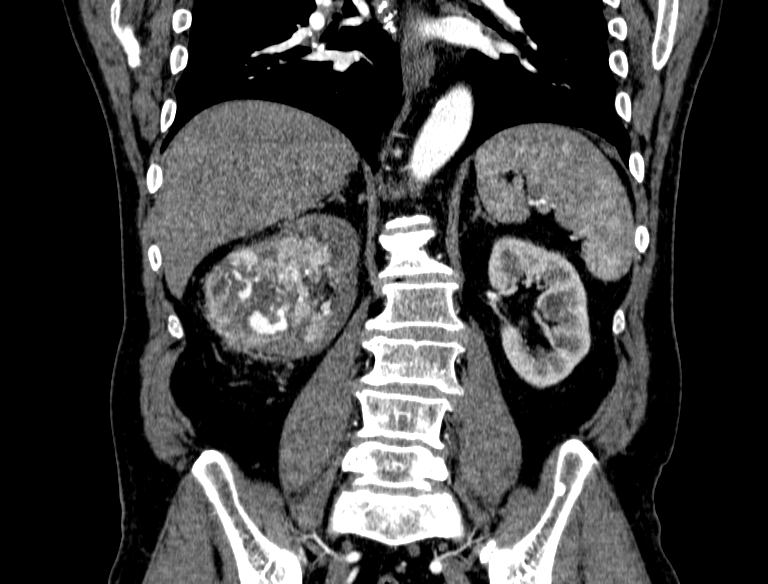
Coronal reformat of a contrast-enhanced CT (arterial phase), soft-tissue window.
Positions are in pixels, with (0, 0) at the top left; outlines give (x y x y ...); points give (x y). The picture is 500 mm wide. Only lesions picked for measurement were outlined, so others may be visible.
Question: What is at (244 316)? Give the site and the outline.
Answer: Outlined region in the right kidney, 11.3 × 8.6 cm; outline (316 212 334 215 347 220 358 238 357 292 345 323 330 342 308 357 285 362 260 362 227 346 211 328 205 314 205 282 210 268 236 247 248 246 253 241 277 231 293 218).
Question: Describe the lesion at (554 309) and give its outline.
Answer: Left renal mass, 2.0 × 1.7 cm; outline (554 292 561 295 565 301 566 310 560 319 552 322 545 319 540 308 545 295).